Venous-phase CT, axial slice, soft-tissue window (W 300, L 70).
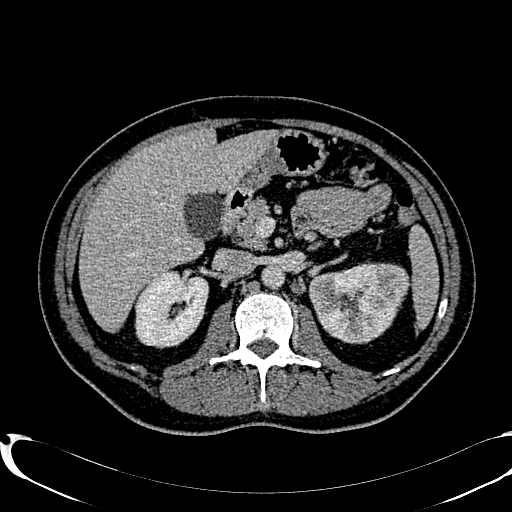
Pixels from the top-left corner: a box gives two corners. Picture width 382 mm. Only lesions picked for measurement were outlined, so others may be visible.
- Retroperitoneal lymph node: 1.1 cm in short axis; box x1=292 y1=281 x2=306 y2=294